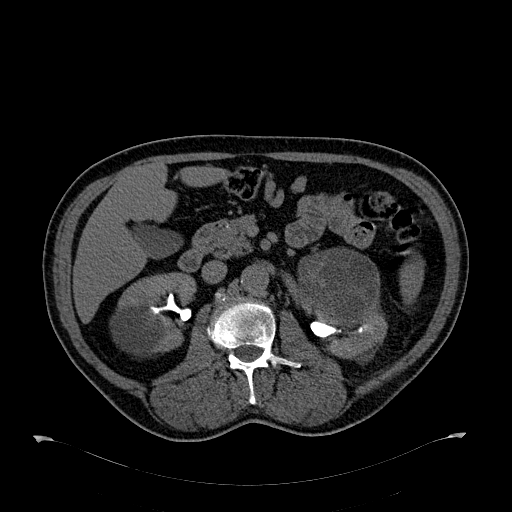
Picture 1: Delayed-phase CT, axial slice, soft-tissue window (W 450, L 110), mean of 3 thin slices.
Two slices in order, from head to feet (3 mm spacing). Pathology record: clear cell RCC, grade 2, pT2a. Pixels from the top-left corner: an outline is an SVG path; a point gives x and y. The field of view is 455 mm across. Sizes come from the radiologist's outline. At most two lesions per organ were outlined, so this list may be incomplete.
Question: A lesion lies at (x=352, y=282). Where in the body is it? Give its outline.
Answer: Mass in the left kidney, 7.7 × 6.8 cm, averaging 25 HU; outline M331 248H348L366 255L377 268L380 282L371 310L355 328L342 330L331 326L307 303L299 281V265L306 256Z.
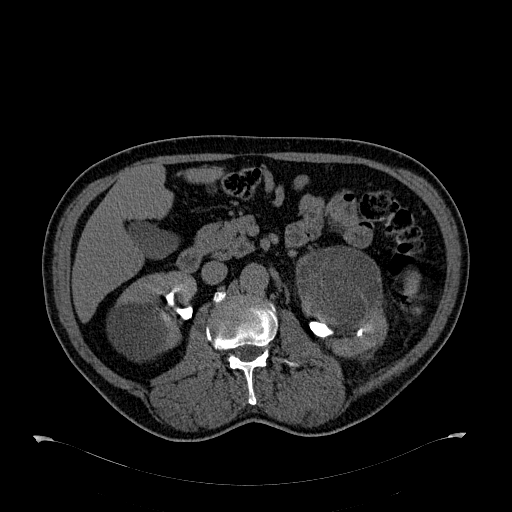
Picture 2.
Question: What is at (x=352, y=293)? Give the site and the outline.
Answer: Mass in the left kidney, 8.2 cm in long axis, mean 25 HU; outline M333 246H345L360 250L373 260L381 275V288L372 313L355 330L347 333L333 330L306 305L296 278L297 262L304 254Z.